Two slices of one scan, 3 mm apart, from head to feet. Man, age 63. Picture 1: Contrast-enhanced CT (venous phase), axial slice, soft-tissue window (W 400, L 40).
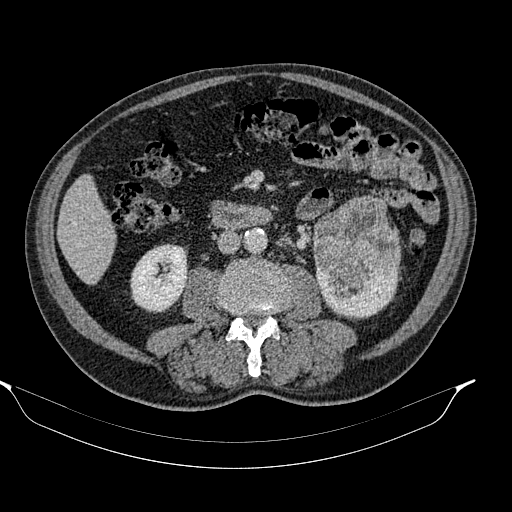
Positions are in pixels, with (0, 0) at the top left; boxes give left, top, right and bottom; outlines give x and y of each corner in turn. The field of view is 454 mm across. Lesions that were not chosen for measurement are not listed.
| Finding | Details | Position |
|---|---|---|
| Outer part of the retroperitoneal lymph node | 0.7 cm in short axis | <box>281 236 292 244</box> |
| Mass in the left kidney | 8.4 × 7.8 cm | <outline>353 198 378 198 386 204 387 222 398 238 400 258 397 267 364 284 344 283 321 273 315 260 313 246 314 232 319 218</outline> |
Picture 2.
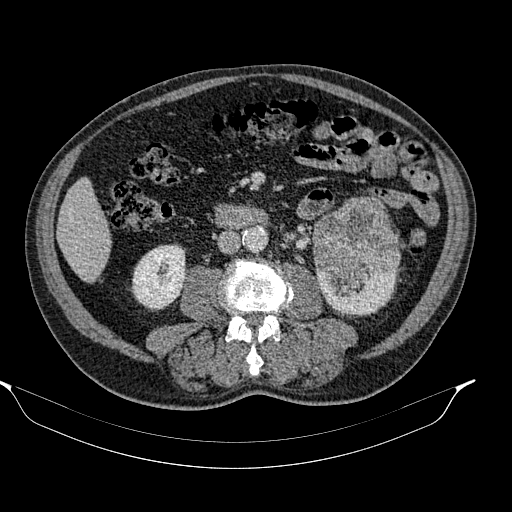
- Mass in the left kidney: 8.2 cm in long axis; <outline>357 197 369 197 382 202 399 243 399 261 396 267 378 272 364 282 347 281 337 275 321 272 314 258 314 230 318 219</outline>
Pathology of the mass in the left kidney: renal cell carcinoma of the clear cell type.